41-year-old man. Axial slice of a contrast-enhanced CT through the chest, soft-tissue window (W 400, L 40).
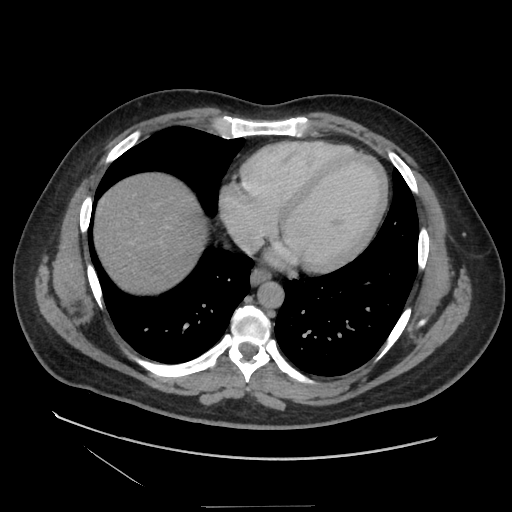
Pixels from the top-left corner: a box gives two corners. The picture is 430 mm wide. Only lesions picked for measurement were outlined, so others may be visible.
FINDINGS: A mediastinal lymph node is seen (0.7 cm in short axis); box x1=223 y1=241 x2=230 y2=249.